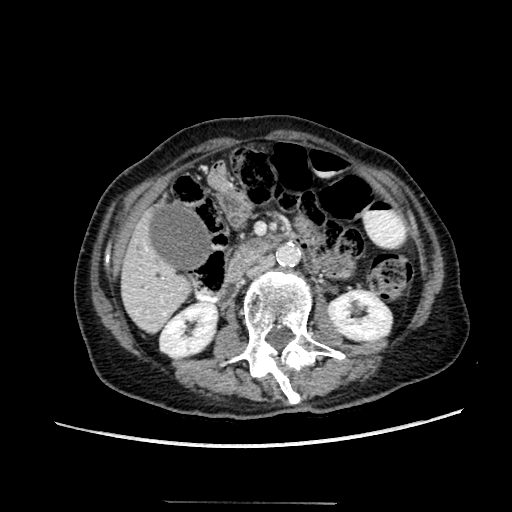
Contrast-enhanced CT (venous phase), axial slice, soft-tissue window (W 350, L 50).
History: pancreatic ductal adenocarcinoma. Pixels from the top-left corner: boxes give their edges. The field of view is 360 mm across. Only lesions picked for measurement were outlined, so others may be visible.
[{"finding": "mass in the pancreas", "details": "13 × 9 mm", "box": "(left=247, top=238, right=264, bottom=250)"}]